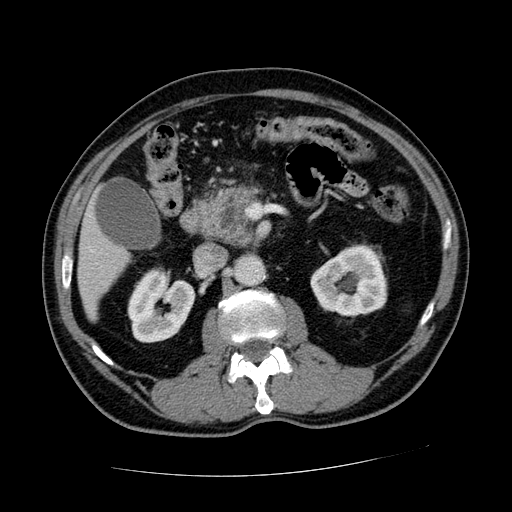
Axial slice of a CT, soft-tissue window (W 360, L 60).
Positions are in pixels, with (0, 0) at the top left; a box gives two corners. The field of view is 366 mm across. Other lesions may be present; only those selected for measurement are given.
Region outlined for the tumor in the pancreas: 43 × 35 mm, about 60 HU; box x1=197 y1=191 x2=252 y2=246.